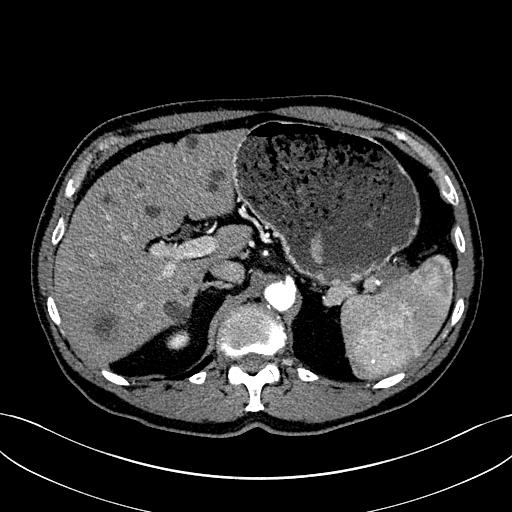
Picture 1: Arterial-phase CT, axial slice, soft-tissue window (W 300, L 70).
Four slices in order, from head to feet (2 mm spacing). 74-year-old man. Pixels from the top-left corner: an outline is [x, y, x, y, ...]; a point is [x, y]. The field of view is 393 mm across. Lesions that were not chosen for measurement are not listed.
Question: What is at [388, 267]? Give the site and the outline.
Answer: Outer part of the tumor in the tail of the pancreas, 26 × 14 mm; outline [400, 257, 405, 259, 405, 269, 390, 281, 383, 283, 377, 278, 377, 271, 384, 263].
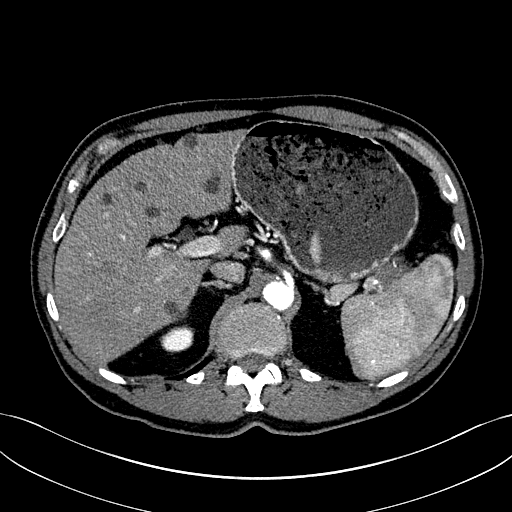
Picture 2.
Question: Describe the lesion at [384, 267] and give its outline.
Answer: Outer part of the tumor in the tail of the pancreas, 28 × 16 mm; outline [397, 256, 404, 256, 407, 261, 407, 265, 405, 270, 400, 275, 388, 284, 384, 285, 378, 281, 376, 277, 376, 271, 380, 264, 393, 257].
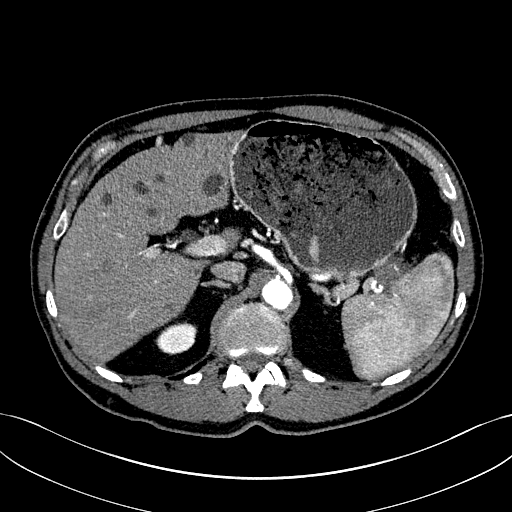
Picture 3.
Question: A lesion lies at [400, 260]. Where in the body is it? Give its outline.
Answer: Edge of the tumor in the tail of the pancreas, 29 × 18 mm; outline [397, 254, 404, 255, 408, 260, 408, 268, 391, 285, 384, 286, 375, 279, 375, 270, 381, 262].
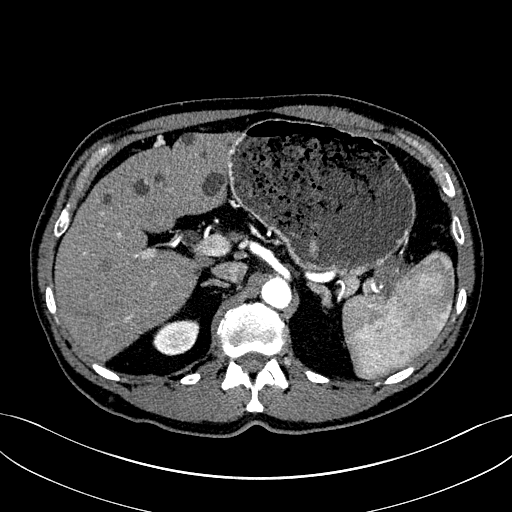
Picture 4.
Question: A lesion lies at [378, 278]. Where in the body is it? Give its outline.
Answer: Tumor in the tail of the pancreas, 31 × 22 mm, about 50 HU; outline [393, 257, 401, 257, 405, 258, 407, 263, 406, 272, 394, 288, 388, 291, 383, 291, 373, 283, 373, 274, 379, 264].
Tissue diagnosis of the tumor in the tail of the pancreas: ductal adenocarcinoma of the pancreas.